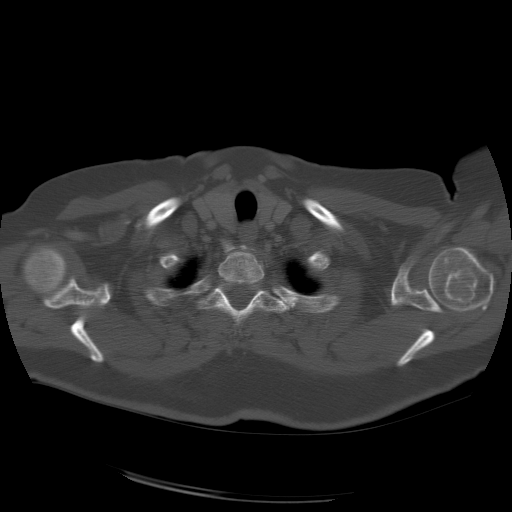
Picture 1: CT, axial slice, bone window, mean of 3 thin slices.
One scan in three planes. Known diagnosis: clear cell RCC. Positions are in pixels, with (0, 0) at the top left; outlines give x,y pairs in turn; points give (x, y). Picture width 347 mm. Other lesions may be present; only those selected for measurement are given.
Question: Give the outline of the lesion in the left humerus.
Answer: Outline (468,268,470,269,476,280,473,287,474,295,472,300,467,303,463,303,457,299,449,299,446,294,446,289,449,274,455,273,461,269), 25 mm in long axis.
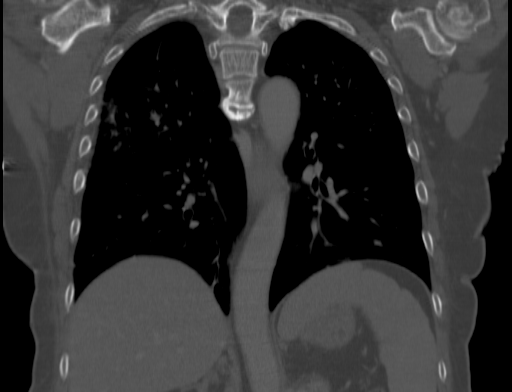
Picture 2: Coronal reformat of a CT, bone window (W 1800, L 400).
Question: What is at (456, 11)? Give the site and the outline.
Answer: Lesion in the left humerus, 17 × 14 mm; outline (469,6,472,16,469,24,461,26,451,21,448,16,451,7).
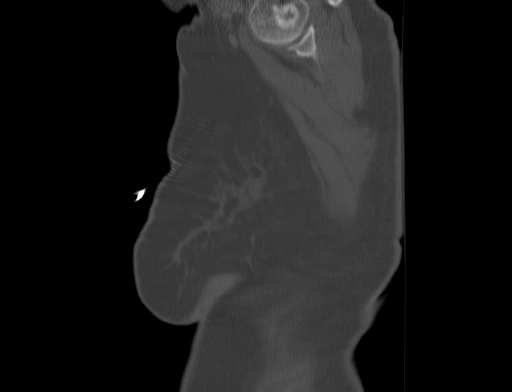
Picture 3: Sagittal reformat of a CT, bone window.
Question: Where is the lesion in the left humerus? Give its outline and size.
Answer: Outline (287,4,294,4,297,7,299,17,288,26,281,26,275,18,275,8,273,6,275,6,277,9,280,10), 20 mm in long axis.
Whole lesion in the left humerus: 25 × 22 × 21 mm (long axis, short axis, height); volume about 5.2 mL.